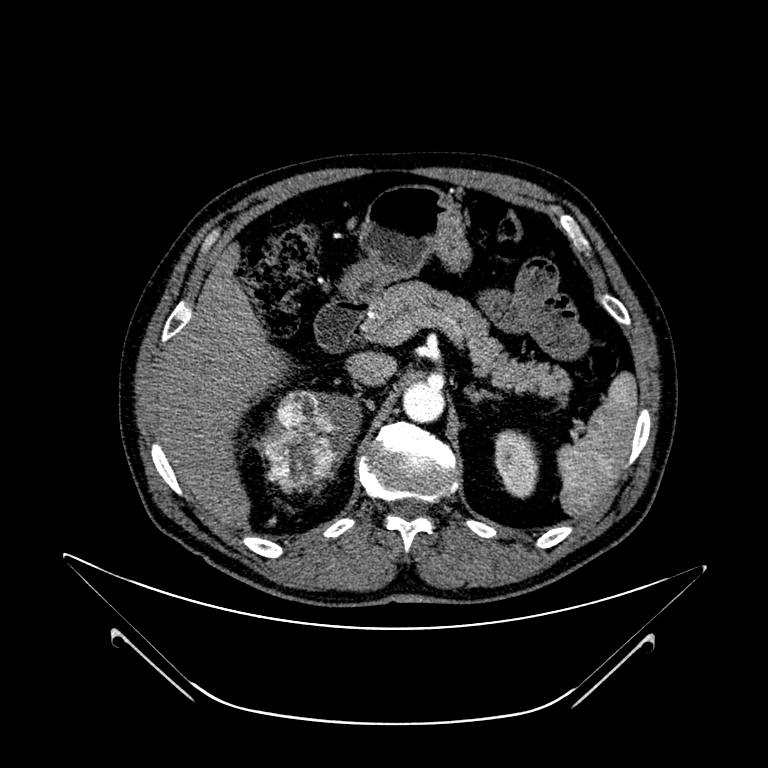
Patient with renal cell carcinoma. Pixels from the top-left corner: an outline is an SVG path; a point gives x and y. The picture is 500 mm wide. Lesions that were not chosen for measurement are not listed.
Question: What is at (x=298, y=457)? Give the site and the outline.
Answer: Outlined region in the right kidney, 76 mm in long axis; outline M311 391L343 395L354 399L361 410L359 432L328 484L315 491L288 492L269 477L258 443L278 404L290 392Z.
Axial slice of a contrast-enhanced CT (arterial phase), soft-tissue window (W 300, L 70).